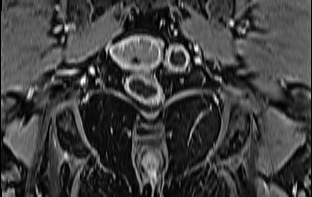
Coronal reformat of a post-contrast fat-suppressed T1-weighted MRI.
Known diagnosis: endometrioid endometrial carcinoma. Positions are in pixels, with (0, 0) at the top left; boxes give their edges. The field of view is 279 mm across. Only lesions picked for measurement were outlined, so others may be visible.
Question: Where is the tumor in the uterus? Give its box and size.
Answer: Box (left=113, top=40, right=158, bottom=64), 4.1 × 2.2 cm.